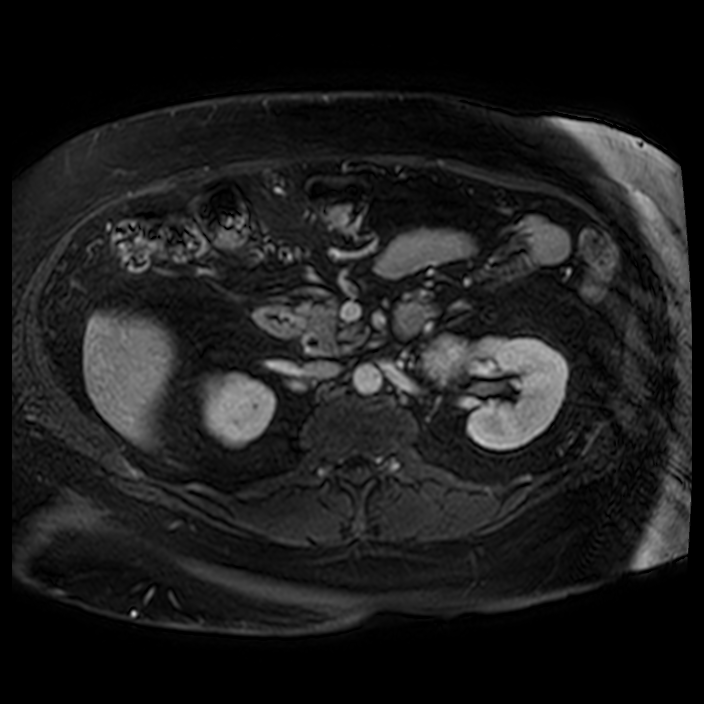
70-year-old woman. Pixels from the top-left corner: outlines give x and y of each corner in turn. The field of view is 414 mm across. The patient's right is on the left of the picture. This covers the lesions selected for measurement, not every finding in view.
Measured lesion:
- Mass in the left kidney: 33 × 27 mm; <outline>438 334 458 334 465 338 469 347 467 364 454 380 445 384 431 382 422 369 424 347 430 338</outline>
The mass in the left kidney proved to be renal cell carcinoma of the clear cell type.
Post-contrast fat-suppressed T1-weighted MRI, axial slice.